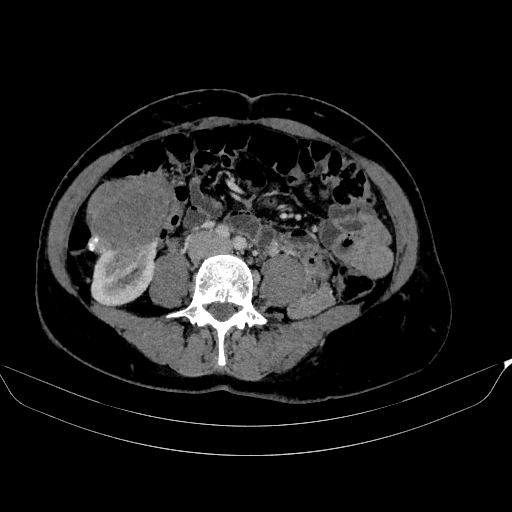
Picture 1: Venous-phase CT, axial slice, soft-tissue window.
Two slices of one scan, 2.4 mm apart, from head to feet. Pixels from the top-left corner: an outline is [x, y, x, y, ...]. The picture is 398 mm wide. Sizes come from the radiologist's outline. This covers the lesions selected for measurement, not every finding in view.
FINDINGS:
1. The picture shows the outer part of the lesion in the right kidney, 15 × 11 mm; outline [90, 237, 95, 237, 103, 241, 105, 248, 104, 252, 97, 252, 89, 250, 88, 242].
2. The picture shows a right renal mass, 66 mm in long axis; outline [136, 180, 163, 187, 168, 200, 158, 233, 144, 243, 130, 246, 114, 245, 96, 236, 89, 226, 87, 211, 92, 195, 102, 184].
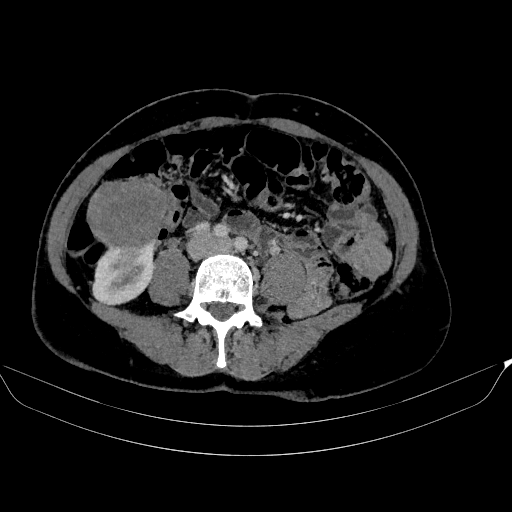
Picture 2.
FINDINGS: A right renal mass is seen (64 × 53 mm); outline [122, 181, 144, 182, 164, 192, 166, 210, 157, 232, 151, 240, 137, 245, 116, 245, 100, 240, 93, 234, 87, 211, 92, 195, 101, 184].
IMPRESSION: The right renal mass proved to be renal cell carcinoma of the clear cell type.